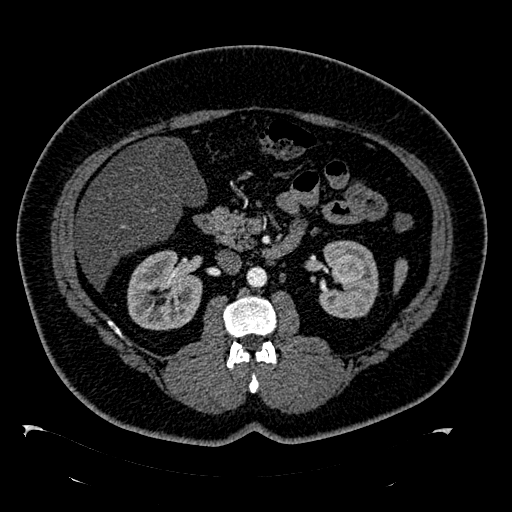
Picture 1: Axial slice of a contrast-enhanced CT, soft-tissue window (W 400, L 90), mean of 3 thin slices.
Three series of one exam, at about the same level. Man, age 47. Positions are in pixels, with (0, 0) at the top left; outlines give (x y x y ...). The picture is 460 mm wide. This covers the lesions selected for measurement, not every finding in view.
A left renal mass is seen (3.1 × 2.4 cm, mean 125 HU); outline (345 255 352 255 360 258 364 268 362 277 347 282 334 281 332 276 332 266 337 258).
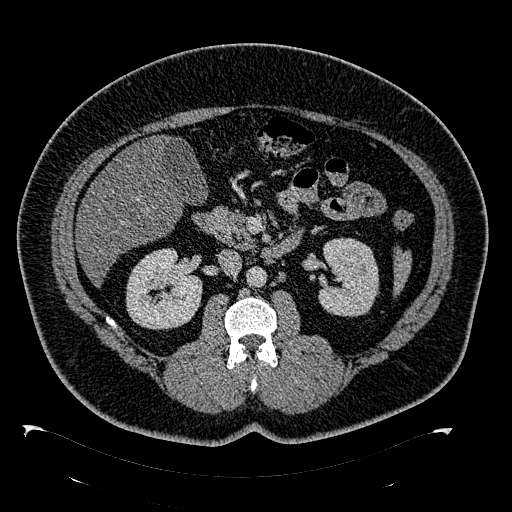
Picture 2: Axial slice of a venous-phase CT, soft-tissue window (W 350, L 50), mean of 3 thin slices.
Left renal mass: 3.4 cm in long axis, averaging 90 HU; outline (344 248 354 248 360 250 364 255 367 262 367 267 365 273 361 278 355 280 344 280 334 274 331 265 332 258 336 251).
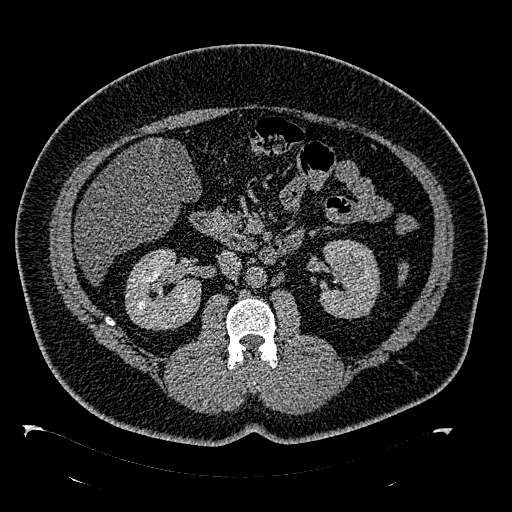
Picture 3: Axial slice of a delayed-phase CT, soft-tissue window (W 350, L 50).
The picture shows a left renal mass, 2.9 cm in long axis, about 50 HU; outline (344 252 352 252 361 259 363 265 363 270 361 277 356 281 344 282 335 278 332 265 334 258 339 254).
The left renal mass measures 125 HU on picture 1, 90 HU on picture 2 (venous phase) and 50 HU on picture 3 (delayed phase).
Tissue diagnosis of the left renal mass: renal cell carcinoma of the clear cell type.